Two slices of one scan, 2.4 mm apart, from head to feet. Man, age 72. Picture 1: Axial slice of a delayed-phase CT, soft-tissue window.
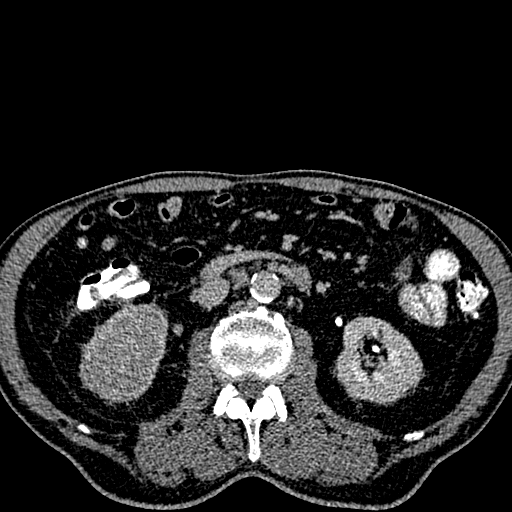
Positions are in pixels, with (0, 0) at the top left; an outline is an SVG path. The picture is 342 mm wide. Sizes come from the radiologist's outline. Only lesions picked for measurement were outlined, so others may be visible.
- Outlined region in the right kidney: 74 × 52 mm; outline M134 303H147L159 307L168 318V339L149 385L141 394L126 401H107L92 394L81 381L80 357L93 331L120 308Z
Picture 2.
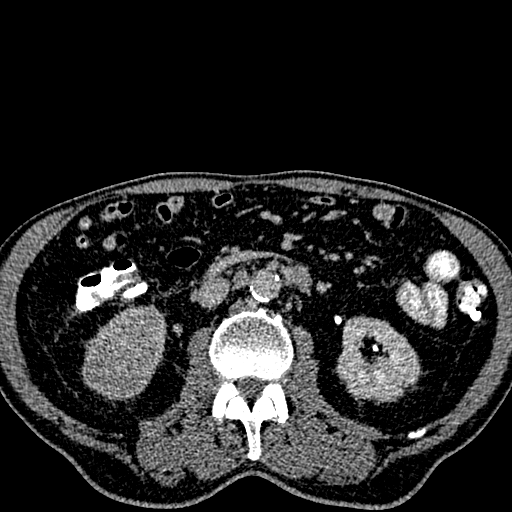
- Outlined region in the right kidney: 70 × 48 mm; outline M132 307H151L158 310L165 320L166 340L160 360L147 385L136 394L126 398H108L90 390L82 375V359L95 332L121 311Z
Pathology of the tumor in the right kidney: renal cell carcinoma of the clear cell type.